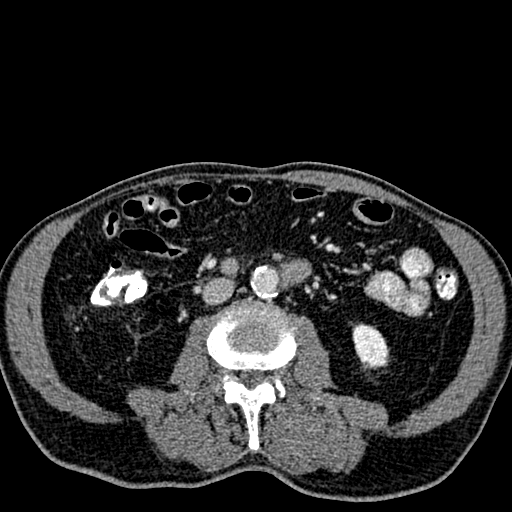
Picture 1: Contrast-enhanced CT (venous phase), axial slice, soft-tissue window.
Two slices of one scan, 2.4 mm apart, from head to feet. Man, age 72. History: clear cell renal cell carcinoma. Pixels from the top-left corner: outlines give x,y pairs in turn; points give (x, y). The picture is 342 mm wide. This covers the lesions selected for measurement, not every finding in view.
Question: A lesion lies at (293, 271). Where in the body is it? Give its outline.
Answer: Para-aortic lymph node, 20 × 16 mm; outline (298,258,309,260,311,265,311,270,306,278,298,282,291,283,286,280,282,272,282,268,286,262).
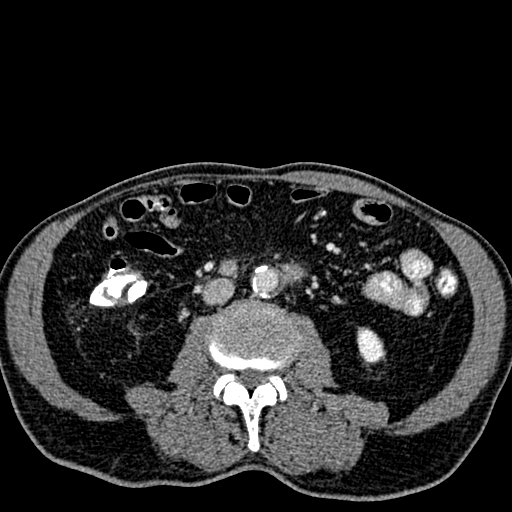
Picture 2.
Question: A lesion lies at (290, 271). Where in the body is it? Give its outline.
Answer: Para-aortic lymph node, 11 mm in short axis; outline (297,263,303,264,305,268,303,277,295,280,287,278,286,271,289,266).